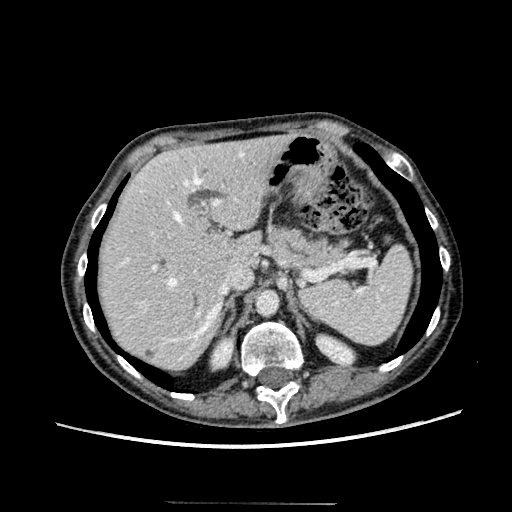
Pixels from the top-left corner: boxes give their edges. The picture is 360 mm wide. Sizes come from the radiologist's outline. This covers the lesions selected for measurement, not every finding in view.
FINDINGS: The picture shows a hepatic lesion, 0.9 cm in long axis; box (left=144, top=348, right=155, bottom=358).
Axial slice of a venous-phase CT, soft-tissue window (W 350, L 50).